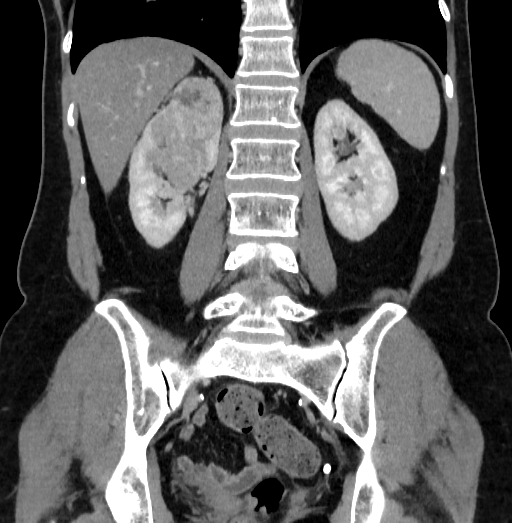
Coronal reformat of a venous-phase CT, soft-tissue window (W 350, L 50).
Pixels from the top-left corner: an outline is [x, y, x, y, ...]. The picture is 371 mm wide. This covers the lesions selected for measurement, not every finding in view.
Measured lesions:
- Mass in the right kidney (no. 1): 50 mm in long axis, averaging 85 HU; outline [168, 122, 193, 141, 199, 154, 198, 179, 196, 183, 184, 188, 174, 186, 160, 165, 165, 141, 162, 128]
- Mass in the right kidney (no. 2): 48 × 44 mm, averaging 85 HU; outline [188, 76, 213, 81, 220, 94, 222, 120, 218, 131, 210, 138, 193, 138, 165, 118, 171, 94, 180, 81]
Pathology of the mass in the right kidney (no. 2): renal cell carcinoma of the clear cell type.